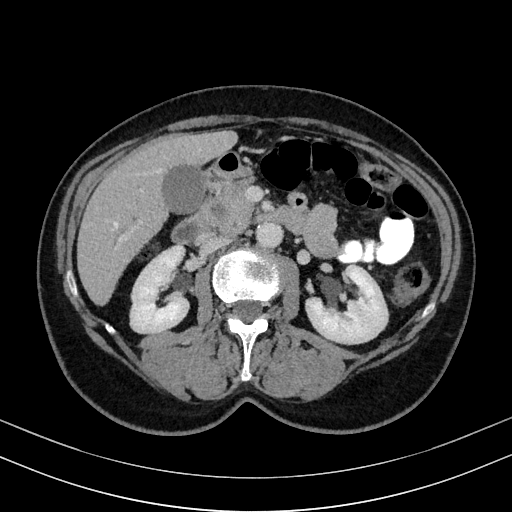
Picture 1: Contrast-enhanced CT (venous phase), axial slice, soft-tissue window (W 350, L 50).
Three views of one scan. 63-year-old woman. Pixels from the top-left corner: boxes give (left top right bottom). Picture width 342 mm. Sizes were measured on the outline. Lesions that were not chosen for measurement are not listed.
The picture shows a mass in the head of the pancreas, 1.7 × 1.2 cm; box (209 202 230 223).
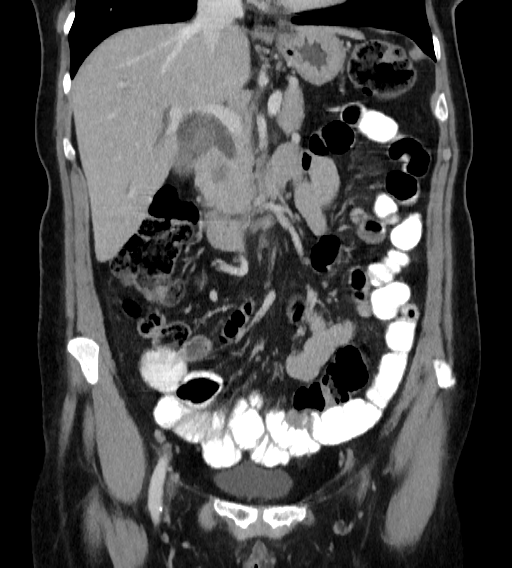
Picture 2: Contrast-enhanced CT (venous phase), coronal reformat, soft-tissue window (W 350, L 50).
Mass in the head of the pancreas: 1.5 × 1.4 cm; box (210 164 229 184).
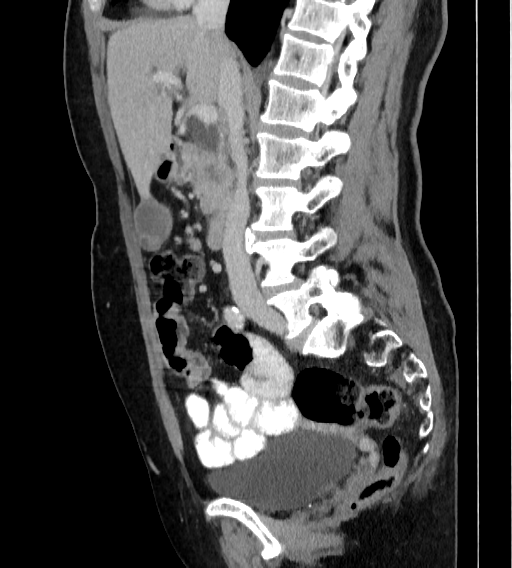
Picture 3: Contrast-enhanced CT (venous phase), sagittal reformat, soft-tissue window.
A mass in the head of the pancreas is seen (1.8 cm in long axis); box (203 164 223 184).
In three dimensions the mass in the head of the pancreas is 1.7 × 1.2 cm across and 1.4 cm from top to bottom, with a volume near 1.5 mL.
Tissue diagnosis of the mass in the head of the pancreas: ductal adenocarcinoma of the pancreas.